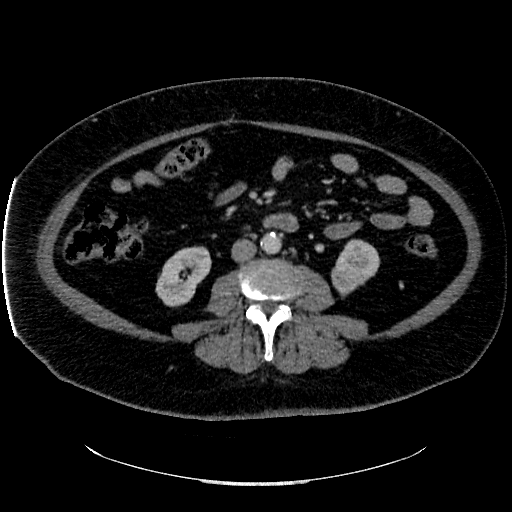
Axial slice of a contrast-enhanced CT (venous phase), soft-tissue window (W 360, L 60).
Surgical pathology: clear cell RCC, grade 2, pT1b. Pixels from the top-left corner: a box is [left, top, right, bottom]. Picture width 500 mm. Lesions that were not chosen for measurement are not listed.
Selected for measurement:
- Mass in the left kidney: 30 × 27 mm, averaging 70 HU; box [331, 266, 357, 295]